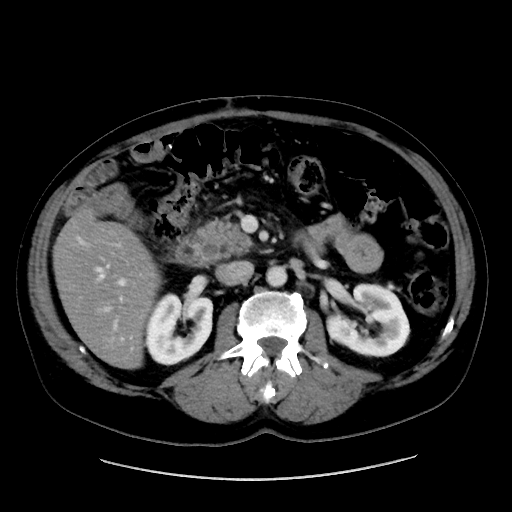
Picture 1: Venous-phase CT, axial slice, soft-tissue window (W 300, L 70).
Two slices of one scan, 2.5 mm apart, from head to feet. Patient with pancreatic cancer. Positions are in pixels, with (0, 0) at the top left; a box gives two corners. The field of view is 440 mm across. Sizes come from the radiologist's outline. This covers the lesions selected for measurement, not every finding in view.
- Mass in the pancreas: 16 × 13 mm; box x1=202 y1=243 x2=218 y2=258
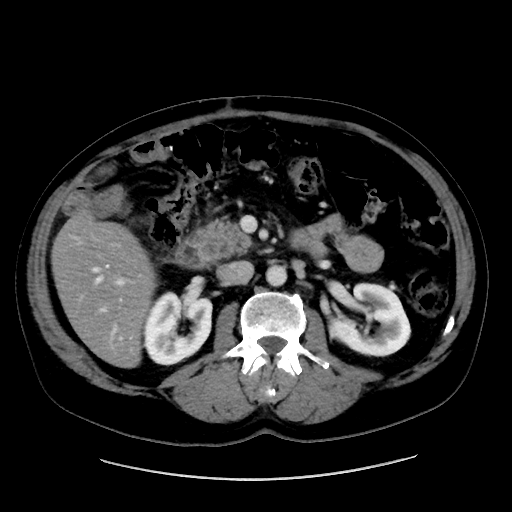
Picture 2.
- Mass in the pancreas: 17 mm in long axis; box x1=200 y1=243 x2=217 y2=256